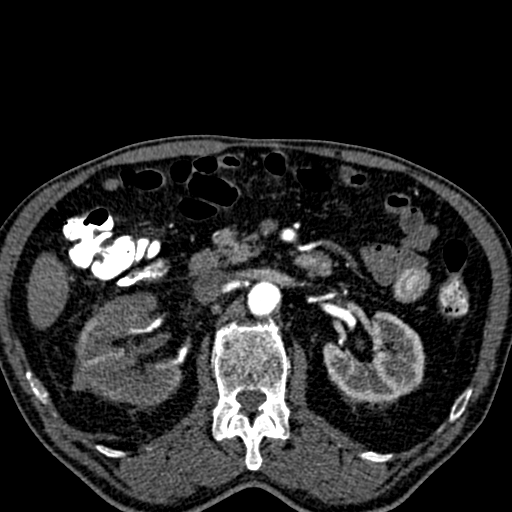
Picture 1: Axial slice of an arterial-phase CT, soft-tissue window (W 450, L 110).
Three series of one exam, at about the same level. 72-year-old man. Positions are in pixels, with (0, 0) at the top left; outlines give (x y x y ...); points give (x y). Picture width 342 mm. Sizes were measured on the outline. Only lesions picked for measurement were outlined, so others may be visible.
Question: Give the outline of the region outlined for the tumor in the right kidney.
Answer: Outline (147 292 153 298 154 307 149 324 114 340 114 347 130 351 142 367 166 362 176 365 180 374 173 393 153 405 137 406 98 398 82 390 76 381 76 358 84 328 108 300 126 293), 79 mm in long axis, averaging 55 HU.
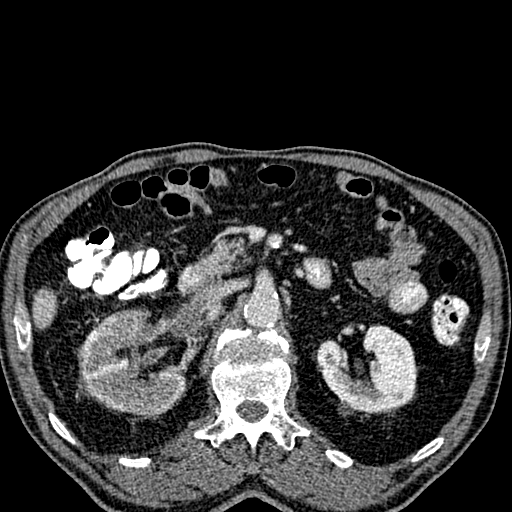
Picture 2: Contrast-enhanced CT (venous phase), axial slice, soft-tissue window (W 360, L 60).
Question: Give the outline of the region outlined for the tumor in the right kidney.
Answer: Outline (188 302 197 302 201 306 201 318 194 332 187 335 163 332 147 343 122 347 116 355 117 358 126 359 133 352 140 354 138 379 145 379 159 372 168 372 176 376 179 384 178 392 165 408 154 413 118 410 99 401 89 393 82 376 83 356 93 331 105 318 116 312 140 309 148 311 147 323 172 319 178 308), 95 × 72 mm, about 80 HU.
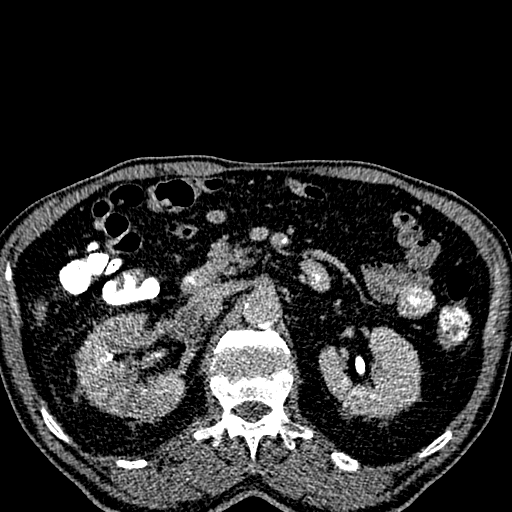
Picture 3: Axial slice of a delayed-phase CT, soft-tissue window (W 300, L 70).
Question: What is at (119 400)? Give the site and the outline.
Answer: Region outlined for the tumor in the right kidney, 93 × 76 mm, mean 85 HU; outline (185 306 193 310 193 320 180 339 172 340 161 335 133 350 117 352 112 358 114 364 126 365 141 381 162 374 172 374 181 379 182 398 168 415 153 420 117 416 98 409 81 391 76 370 78 353 87 337 101 324 125 313 137 313 144 317 146 329 151 331).
Mean attenuation of the region outlined for the tumor in the right kidney: 55 HU on picture 1 (arterial phase), 80 HU on picture 2 (venous phase) and 85 HU on picture 3 (delayed phase).
Pathology of the tumor in the right kidney: clear cell RCC.